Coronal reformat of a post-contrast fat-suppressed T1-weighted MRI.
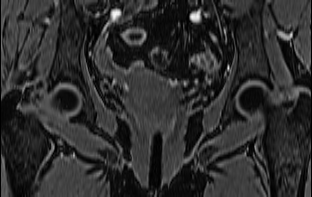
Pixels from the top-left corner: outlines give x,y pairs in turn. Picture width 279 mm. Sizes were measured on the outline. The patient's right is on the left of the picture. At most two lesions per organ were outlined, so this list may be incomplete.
FINDINGS: The uterus (wall and tumor together) is seen (46 mm in long axis); outline (146,67,171,83,168,93,162,99,166,101,165,104,127,104,130,99,126,97,126,94,131,83,126,77,126,71,130,69).
IMPRESSION: Pathology of the tumor in the uterus: endometrial carcinoma, endometrioid type.